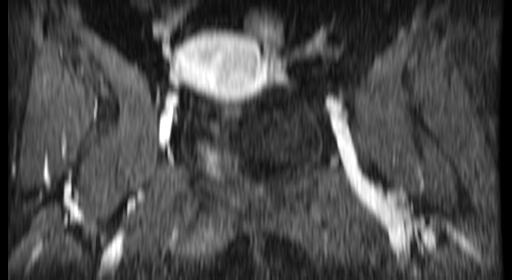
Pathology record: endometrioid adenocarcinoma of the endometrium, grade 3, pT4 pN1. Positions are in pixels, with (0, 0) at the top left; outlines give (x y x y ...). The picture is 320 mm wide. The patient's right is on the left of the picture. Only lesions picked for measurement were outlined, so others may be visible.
FINDINGS:
1. The picture shows a lesion in the uterus, 1.5 × 1.0 cm; outline (211 44 219 45 221 50 213 61 205 62 199 58 199 55 203 48).
2. An endometrial mass is seen (3.8 × 2.8 cm); outline (233 41 248 41 254 45 257 49 259 65 263 71 260 79 252 85 252 91 245 95 221 95 216 90 211 80 214 67 219 61 222 53 226 50 228 45).
Post-contrast fat-suppressed T1-weighted MRI, coronal reformat.